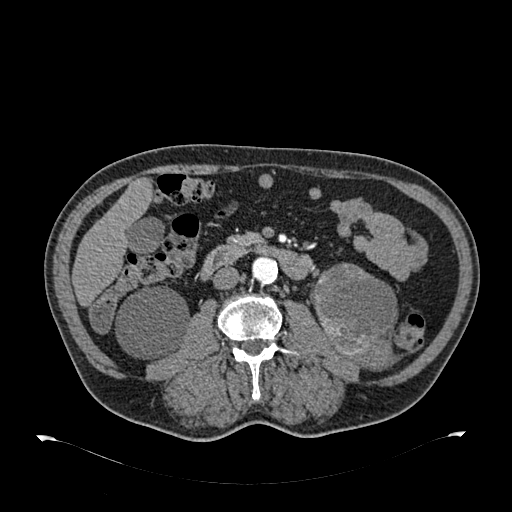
Picture 1: Contrast-enhanced CT (arterial phase), axial slice, soft-tissue window (W 400, L 40). 458 mm wide.
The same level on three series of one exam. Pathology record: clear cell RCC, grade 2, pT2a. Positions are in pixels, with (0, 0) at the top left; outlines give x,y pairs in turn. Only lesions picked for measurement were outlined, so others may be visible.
Measured lesion:
- Mass in the left kidney: 10.3 × 7.1 cm, about 25 HU; outline (353,264,392,289,397,304,397,317,389,331,391,357,382,368,373,370,337,352,320,323,314,306,314,290,321,273,333,265)
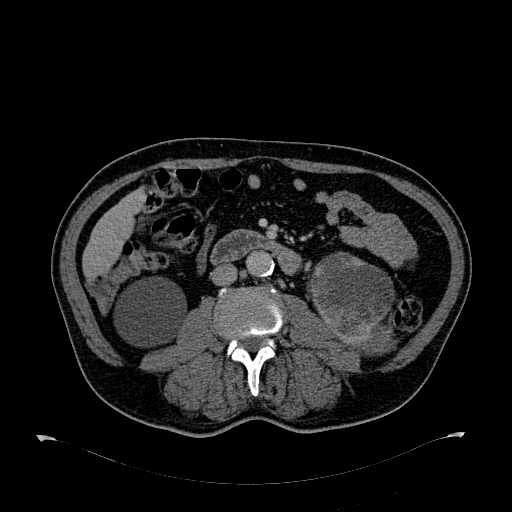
Picture 2: Contrast-enhanced CT (venous phase), axial slice, soft-tissue window (W 400, L 90), mean of 3 thin slices. 458 mm wide.
- Mass in the left kidney: 9.6 × 6.9 cm, averaging 30 HU; outline (330,253,351,254,374,264,391,282,394,299,392,311,384,326,383,342,376,349,364,350,350,344,324,319,308,294,310,271)
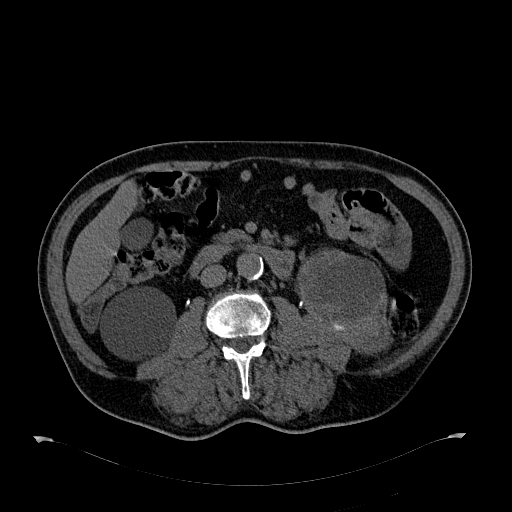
Picture 3: Contrast-enhanced CT (delayed phase), axial slice, soft-tissue window (W 450, L 110), mean of 3 thin slices. 455 mm wide.
- Mass in the left kidney: 10.6 cm in long axis, mean 30 HU; outline (328,248,341,249,369,260,378,268,384,285,383,311,388,325,388,335,383,348,360,350,353,347,301,302,298,293,298,270,308,256)
Mean attenuation of the mass in the left kidney: 25 HU on picture 1 (arterial phase), 30 HU on picture 2 (venous phase) and 30 HU on picture 3 (delayed phase).